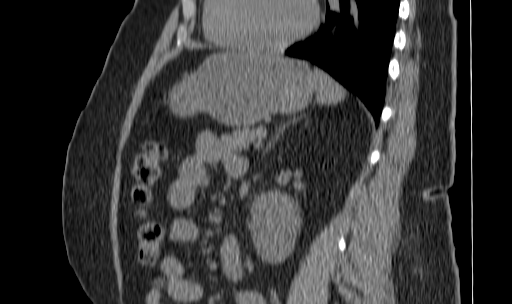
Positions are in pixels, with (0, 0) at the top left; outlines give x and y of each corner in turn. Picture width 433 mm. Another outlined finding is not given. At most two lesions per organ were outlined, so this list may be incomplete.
- Mass in the left kidney: 6.4 cm in long axis, about 25 HU; <outline>263 190 286 192 292 199 300 218 293 248 289 257 280 263 269 263 260 257 252 236 249 219 250 205</outline>
The mass in the left kidney proved to be clear cell renal cell carcinoma.
CT, sagittal reformat, soft-tissue window (W 400, L 40).